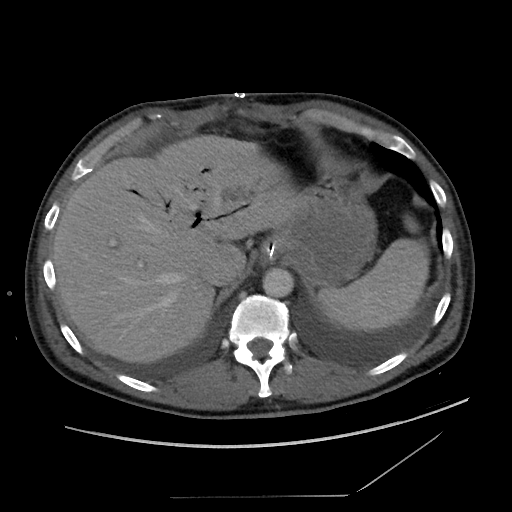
Picture 1: Axial slice of a contrast-enhanced CT, soft-tissue window (W 450, L 110).
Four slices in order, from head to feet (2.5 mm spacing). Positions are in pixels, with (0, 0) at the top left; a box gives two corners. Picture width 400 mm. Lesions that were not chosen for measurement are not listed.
- Mass in the liver: 27 × 14 mm, about 70 HU; box x1=220 y1=185 x2=254 y2=202
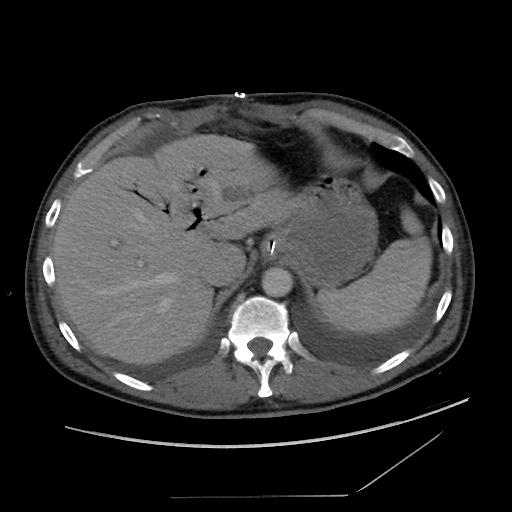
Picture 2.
- Mass in the liver: 28 × 16 mm, about 65 HU; box x1=220 y1=183 x2=255 y2=202
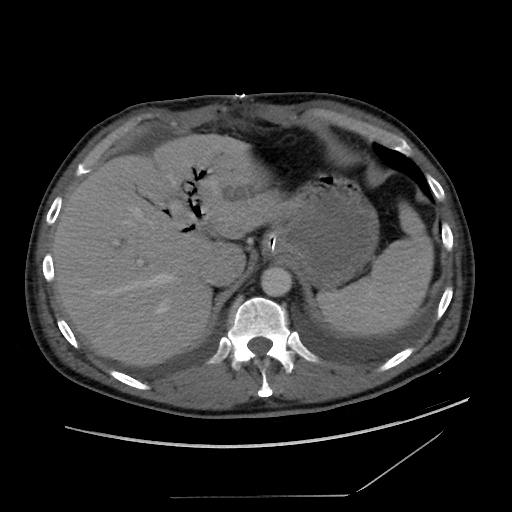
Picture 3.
- Mass in the liver: 30 × 16 mm, about 60 HU; box x1=219 y1=183 x2=256 y2=202
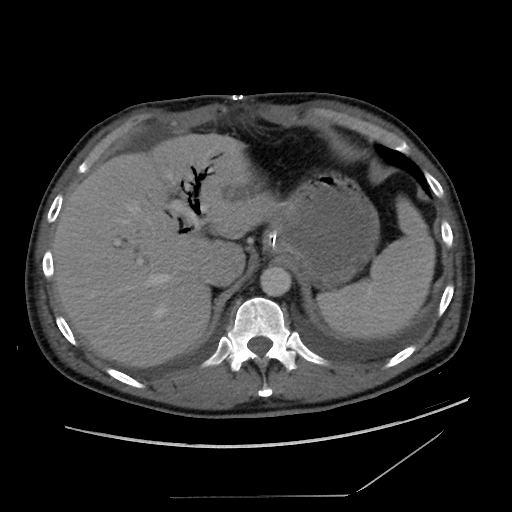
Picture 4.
- Mass in the liver: 30 × 17 mm, averaging 60 HU; box x1=218 y1=182 x2=256 y2=203